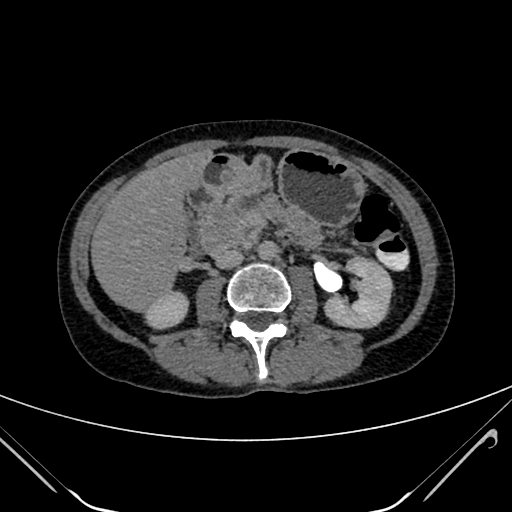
Picture 1: Axial slice of a contrast-enhanced CT, soft-tissue window (W 400, L 90).
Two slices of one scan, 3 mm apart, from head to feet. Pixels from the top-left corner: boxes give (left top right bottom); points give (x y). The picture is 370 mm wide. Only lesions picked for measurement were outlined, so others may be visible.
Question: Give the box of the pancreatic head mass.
Answer: Box (238 194 262 216), 19 × 17 mm.
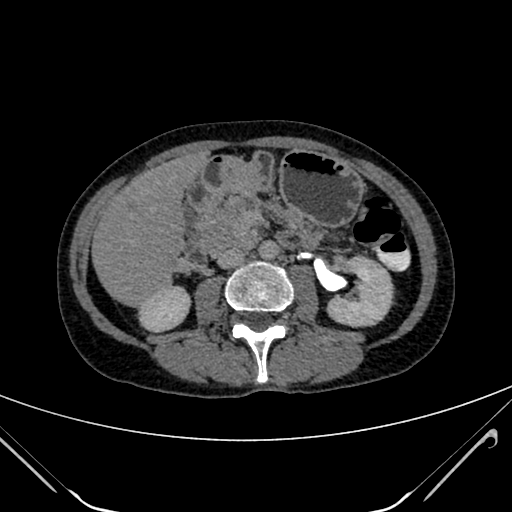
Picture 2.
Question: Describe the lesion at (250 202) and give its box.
Answer: Edge of the pancreatic head mass, 15 mm in long axis; box (241 195 260 214).
Tissue diagnosis of the pancreatic head mass: pancreatic ductal adenocarcinoma.